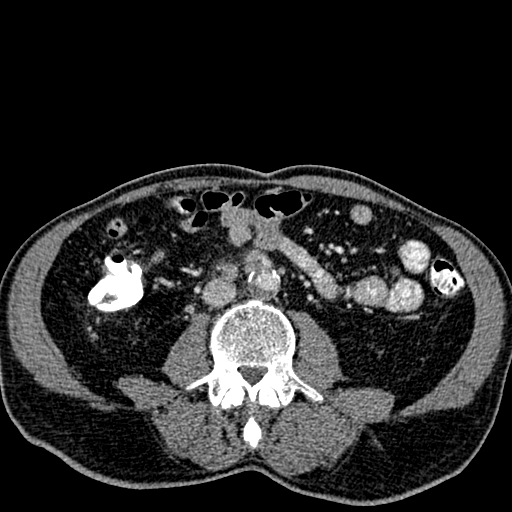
Picture 1: Contrast-enhanced CT (venous phase), axial slice, soft-tissue window (W 360, L 60).
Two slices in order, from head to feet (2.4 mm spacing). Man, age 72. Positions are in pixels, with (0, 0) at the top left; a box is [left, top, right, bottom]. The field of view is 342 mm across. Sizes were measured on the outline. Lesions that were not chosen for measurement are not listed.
The outer part of the para-aortic lymph node is seen (13 × 10 mm); box [223, 263, 237, 281].
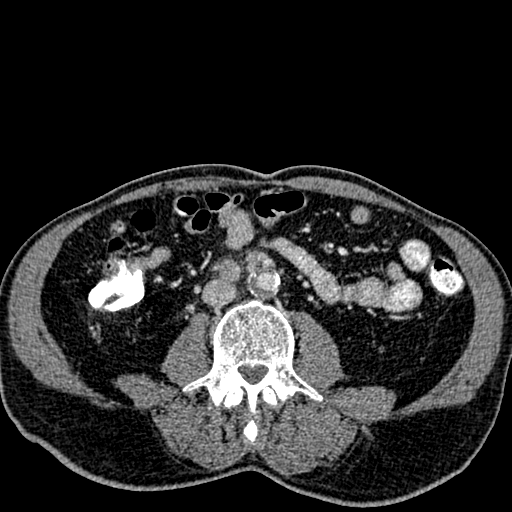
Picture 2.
The picture shows a para-aortic lymph node, 17 × 14 mm, about 85 HU; box [219, 259, 240, 281].